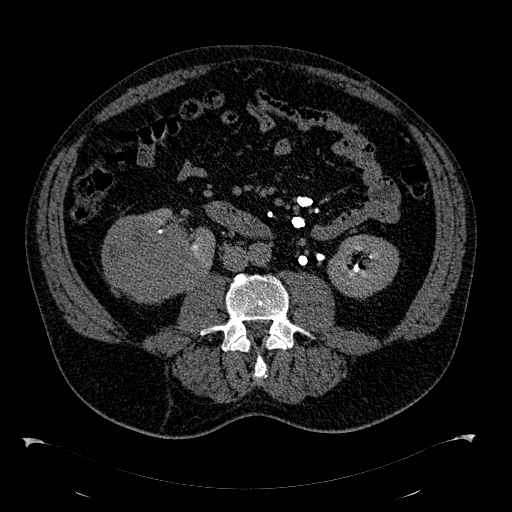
Picture 1: Axial slice of a contrast-enhanced CT (delayed phase), soft-tissue window (W 450, L 110).
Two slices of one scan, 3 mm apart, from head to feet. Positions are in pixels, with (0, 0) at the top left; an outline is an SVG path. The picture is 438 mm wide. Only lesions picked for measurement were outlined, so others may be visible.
The picture shows a mass in the right kidney, 8.8 × 7.3 cm, averaging 55 HU; outline M133 215L156 217L159 233L169 226H180L186 230L192 250L201 262L200 276L184 291L151 303L137 302L112 286L105 276L102 249L106 234L117 221Z.
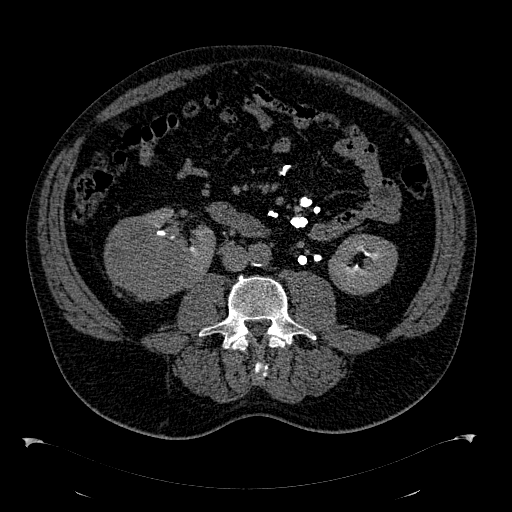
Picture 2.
The picture shows a mass in the right kidney, 8.4 cm in long axis, mean 55 HU; outline M144 217L154 221L158 236L170 241L182 237L186 239L196 262V277L193 282L181 290L160 297H144L120 287L111 278L105 264V244L115 223L125 218Z.
Tissue diagnosis of the mass in the right kidney: renal cell carcinoma of the clear cell type.